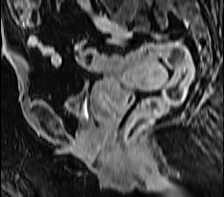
Sagittal reformat of a post-contrast fat-suppressed T1-weighted MRI.
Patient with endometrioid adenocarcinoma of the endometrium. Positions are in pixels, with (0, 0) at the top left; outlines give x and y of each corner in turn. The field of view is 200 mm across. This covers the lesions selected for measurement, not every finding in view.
- Uterus (wall and tumor together): 7.7 × 3.6 cm; <outline>148 60 161 63 166 69 167 80 158 89 144 91 122 86 114 92 125 98 124 106 116 115 93 113 90 92 95 81 106 76 120 76 118 72</outline>